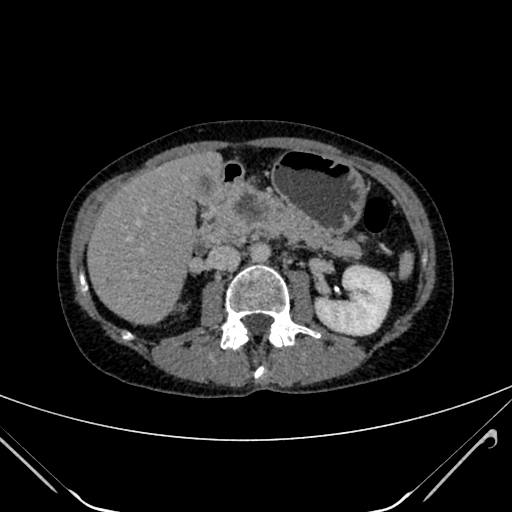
Picture 1: Axial slice of a contrast-enhanced CT, soft-tissue window (W 400, L 90).
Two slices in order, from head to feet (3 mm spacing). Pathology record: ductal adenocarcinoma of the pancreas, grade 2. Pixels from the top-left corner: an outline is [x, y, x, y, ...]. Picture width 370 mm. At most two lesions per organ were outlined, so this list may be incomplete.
- Tumor in the head of the pancreas: 2.8 × 2.7 cm, about 50 HU; outline [256, 191, 266, 198, 268, 212, 266, 219, 262, 224, 247, 227, 240, 224, 232, 211, 232, 201, 241, 192]
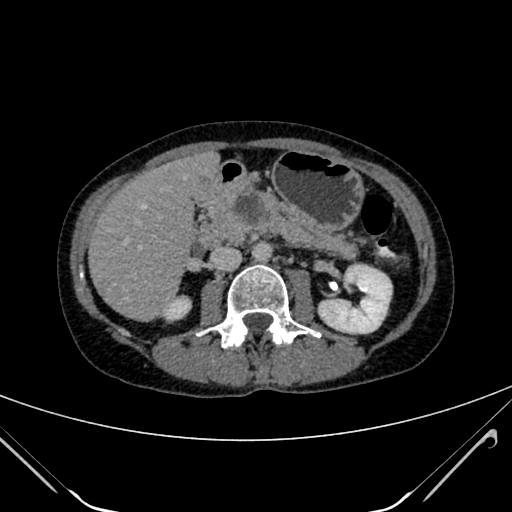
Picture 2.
- Tumor in the head of the pancreas: 3.0 × 2.5 cm, about 45 HU; outline [251, 189, 265, 196, 269, 200, 271, 206, 271, 213, 269, 219, 260, 224, 245, 224, 241, 223, 234, 215, 232, 208, 233, 199, 237, 192, 242, 190]